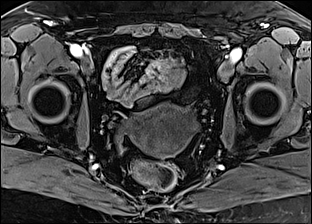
Picture 1: Post-contrast fat-suppressed T1-weighted MRI, axial slice. 251 mm wide.
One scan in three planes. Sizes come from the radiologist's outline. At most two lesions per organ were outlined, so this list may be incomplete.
FINDINGS: The tumor-bearing uterus is seen (5.7 × 4.2 cm).
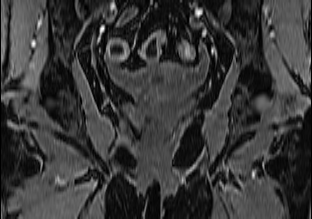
Picture 2: Post-contrast fat-suppressed T1-weighted MRI, coronal reformat. 251 mm wide.
FINDINGS: Tumor-bearing uterus: 5.8 × 3.7 cm.
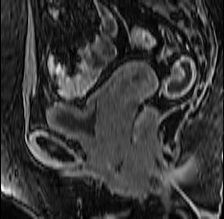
Picture 3: Sagittal reformat of a post-contrast fat-suppressed T1-weighted MRI. 180 mm wide.
FINDINGS: The picture shows the tumor-bearing uterus, 5.8 × 3.4 cm.
Whole tumor-bearing uterus: 5.7 × 4.2 × 4.8 cm (long axis, short axis, height); volume about 48 mL.
IMPRESSION: The tumor in the uterus proved to be endometrial carcinoma, endometrioid type.